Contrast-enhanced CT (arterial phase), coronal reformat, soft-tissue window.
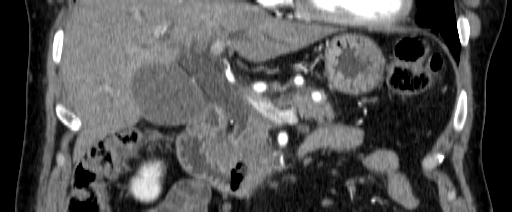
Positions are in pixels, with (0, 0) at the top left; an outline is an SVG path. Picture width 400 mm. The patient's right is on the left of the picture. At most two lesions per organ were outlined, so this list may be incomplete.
- Mass in the head of the pancreas: 52 × 26 mm; outline M242 135H262L265 136V144L270 148L269 155L276 157L268 168H251L245 160L220 162L210 151L215 146L236 144Z
Pathology of the mass in the head of the pancreas: pancreatic ductal adenocarcinoma.